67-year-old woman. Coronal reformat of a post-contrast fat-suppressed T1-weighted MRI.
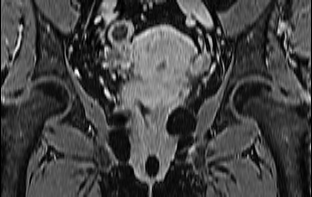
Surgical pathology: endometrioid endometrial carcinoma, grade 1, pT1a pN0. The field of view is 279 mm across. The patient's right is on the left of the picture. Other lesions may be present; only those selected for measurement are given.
- Uterus (wall and tumor together): 7.4 × 5.9 cm